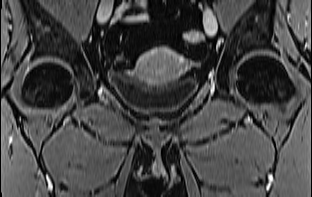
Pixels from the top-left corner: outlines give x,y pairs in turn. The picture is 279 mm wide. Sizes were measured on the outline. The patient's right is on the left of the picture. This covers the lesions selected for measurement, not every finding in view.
FINDINGS: The uterus with the tumor inside it is seen (50 mm in long axis); outline (151,47,169,47,186,59,184,68,186,71,178,74,175,82,166,84,148,84,132,70,137,66,139,56).
IMPRESSION: Tissue diagnosis of the tumor in the uterus: endometrial carcinoma, endometrioid type.
Coronal reformat of a post-contrast fat-suppressed T1-weighted MRI.